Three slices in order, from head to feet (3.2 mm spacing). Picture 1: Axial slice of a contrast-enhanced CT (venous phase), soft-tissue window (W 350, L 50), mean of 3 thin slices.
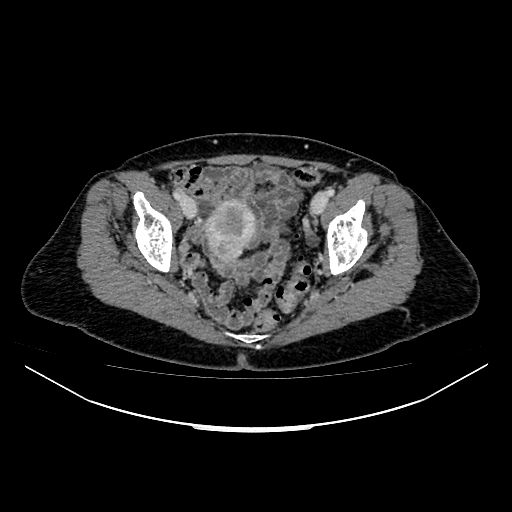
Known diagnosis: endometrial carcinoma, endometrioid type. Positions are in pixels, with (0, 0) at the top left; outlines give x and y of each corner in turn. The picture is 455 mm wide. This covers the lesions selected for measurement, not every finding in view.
FINDINGS: Uterus (wall and tumor together): 58 × 44 mm, averaging 95 HU; <outline>236 199 250 208 254 227 241 254 228 262 221 262 208 248 204 226 215 207 227 200</outline>.
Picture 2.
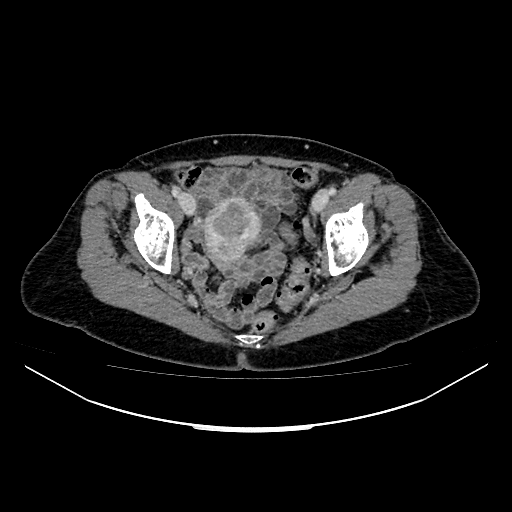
FINDINGS: The uterus (wall and tumor together) is seen (60 × 47 mm, about 90 HU); <outline>240 198 248 201 255 210 260 229 239 257 229 261 218 260 209 256 205 247 207 215 212 207 222 202</outline>.
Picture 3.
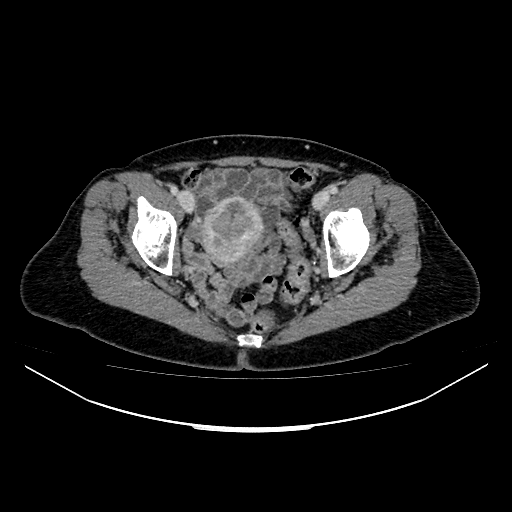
FINDINGS: Uterus (wall and tumor together): 62 × 52 mm, mean 85 HU; <outline>231 197 240 197 255 208 261 219 261 233 257 241 238 259 232 262 217 262 208 256 203 244 204 218 206 212 221 201</outline>.